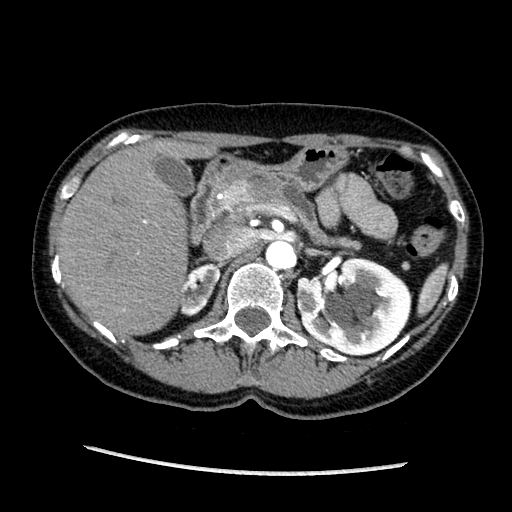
Picture 1: Axial slice of an arterial-phase CT, soft-tissue window.
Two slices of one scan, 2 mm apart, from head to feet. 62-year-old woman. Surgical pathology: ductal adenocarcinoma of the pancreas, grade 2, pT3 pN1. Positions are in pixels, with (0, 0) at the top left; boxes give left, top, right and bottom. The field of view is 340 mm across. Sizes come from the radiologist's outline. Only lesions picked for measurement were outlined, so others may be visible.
[{"finding": "pancreatic body mass", "details": "3.4 cm in long axis", "box": "<box>246 172 290 203</box>"}]
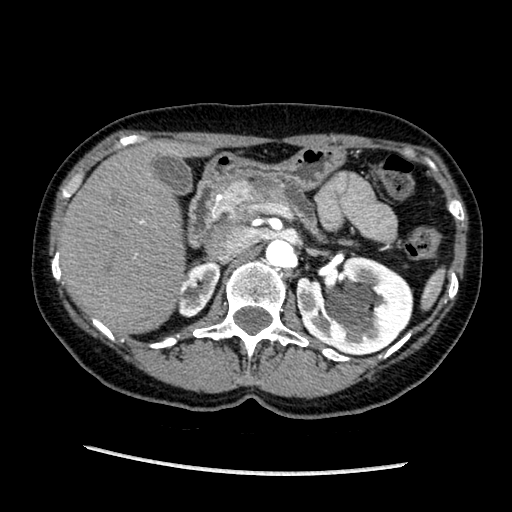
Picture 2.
[{"finding": "pancreatic body mass", "details": "3.3 cm in long axis", "box": "<box>246 175 287 204</box>"}]